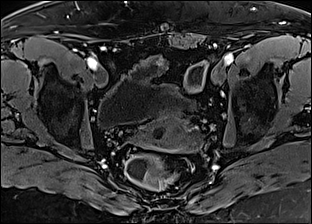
Picture 1: Post-contrast fat-suppressed T1-weighted MRI, axial slice.
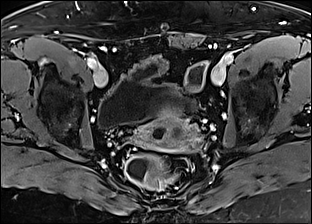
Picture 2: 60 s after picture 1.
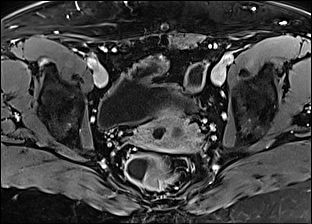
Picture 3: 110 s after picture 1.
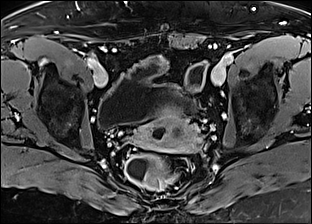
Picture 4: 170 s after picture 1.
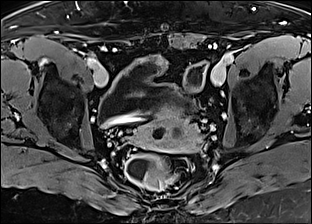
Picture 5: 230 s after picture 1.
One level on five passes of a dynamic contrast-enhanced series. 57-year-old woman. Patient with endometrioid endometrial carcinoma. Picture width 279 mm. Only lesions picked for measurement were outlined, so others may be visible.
- Uterus (wall and tumor together): 58 mm in long axis
Compared with picture 1, the uterus (wall and tumor together) has a signal of 1.6× on picture 2, 1.7× on picture 3, 1.8× on picture 4 and 1.8× on picture 5.